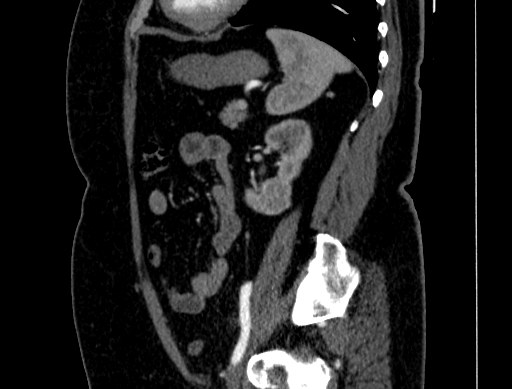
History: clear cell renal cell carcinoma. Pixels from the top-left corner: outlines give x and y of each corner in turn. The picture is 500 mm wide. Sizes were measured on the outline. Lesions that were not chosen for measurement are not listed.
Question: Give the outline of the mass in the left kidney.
Answer: <outline>270 178 280 178 290 180 291 183 291 191 289 197 290 205 287 208 282 210 281 212 276 214 264 214 260 212 258 207 256 205 257 204 256 201 257 196 260 193 260 190 261 186 263 184 263 181</outline>, 43 × 36 mm.
Sagittal reformat of an arterial-phase CT, soft-tissue window.